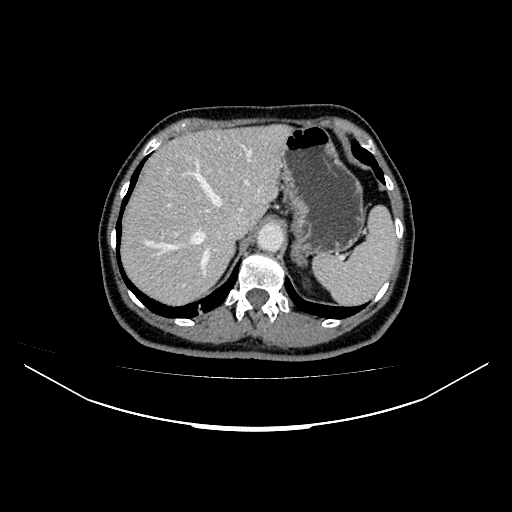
Picture 1: Axial slice of a contrast-enhanced CT (venous phase), soft-tissue window, mean of 3 thin slices.
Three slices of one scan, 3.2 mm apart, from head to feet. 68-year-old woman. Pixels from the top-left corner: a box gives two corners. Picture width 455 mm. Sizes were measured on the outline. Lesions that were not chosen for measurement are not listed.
- Lesion in the left adrenal gland: 2.1 × 1.1 cm; box x1=289 y1=249 x2=308 y2=268
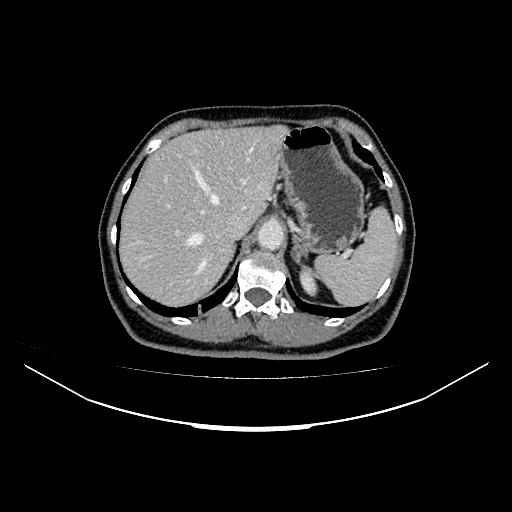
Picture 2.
- Lesion in the left adrenal gland: 2.0 cm in long axis; box x1=291 y1=245 x2=308 y2=264
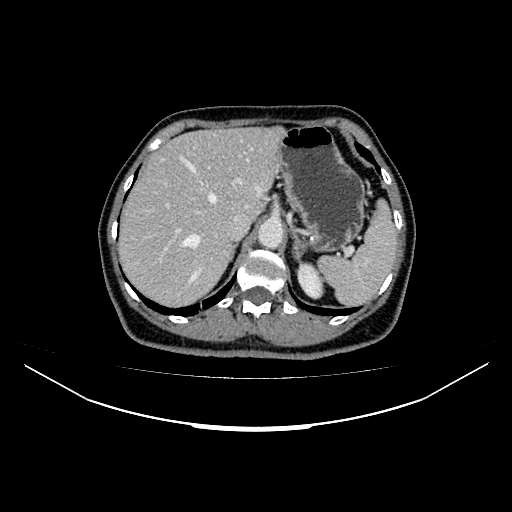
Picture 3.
- Lesion in the left adrenal gland: 1.9 cm in long axis; box x1=291 y1=241 x2=306 y2=262